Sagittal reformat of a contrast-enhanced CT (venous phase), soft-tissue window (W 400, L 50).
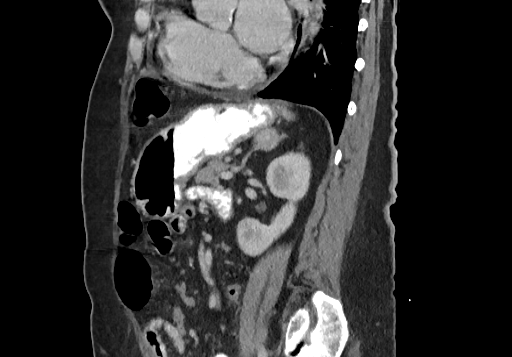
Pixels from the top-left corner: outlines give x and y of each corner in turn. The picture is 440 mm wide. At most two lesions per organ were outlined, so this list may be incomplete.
FINDINGS: The picture shows a mass in the left adrenal gland, 25 mm in long axis, averaging 85 HU; <outline>270 127 276 128 279 135 279 140 275 147 269 150 263 150 254 147 255 142 253 138 259 129</outline>.